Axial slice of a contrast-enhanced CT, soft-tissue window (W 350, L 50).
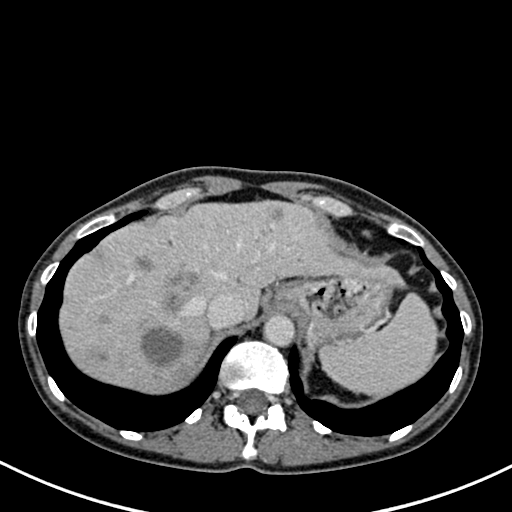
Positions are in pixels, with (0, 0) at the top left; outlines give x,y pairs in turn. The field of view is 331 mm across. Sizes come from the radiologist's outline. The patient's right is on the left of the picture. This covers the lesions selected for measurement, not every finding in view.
FINDINGS:
1. A hepatic mass (no. 1) is seen (31 × 30 mm, about 30 HU); outline (153,324,163,324,173,327,182,333,185,347,180,360,176,364,161,368,152,366,143,359,139,351,139,339,148,326).
2. Outer part of the hepatic mass (no. 2): 17 × 15 mm; outline (170,290,179,290,185,294,186,298,186,302,183,308,179,311,173,313,163,309,161,304,161,300,164,294).